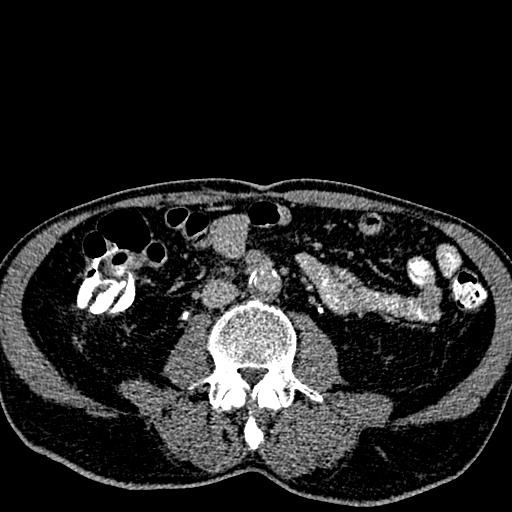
Picture 1: Axial slice of a contrast-enhanced CT (delayed phase), soft-tissue window.
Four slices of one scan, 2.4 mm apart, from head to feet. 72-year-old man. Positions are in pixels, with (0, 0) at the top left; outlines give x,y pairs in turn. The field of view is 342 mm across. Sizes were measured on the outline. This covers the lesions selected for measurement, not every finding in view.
The picture shows the outer part of the para-aortic lymph node, 0.9 × 0.8 cm; outline (228,265,233,267,235,272,234,276,224,275,222,270,223,266).
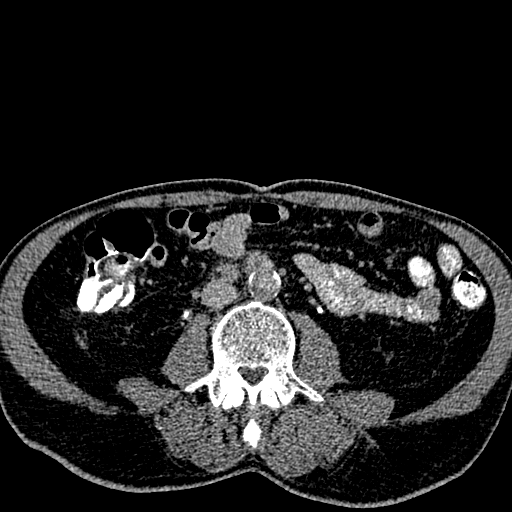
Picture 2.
The edge of the para-aortic lymph node is seen (1.2 cm in short axis); outline (228,263,234,263,238,270,238,278,233,281,229,281,223,278,220,272,220,268,222,265).
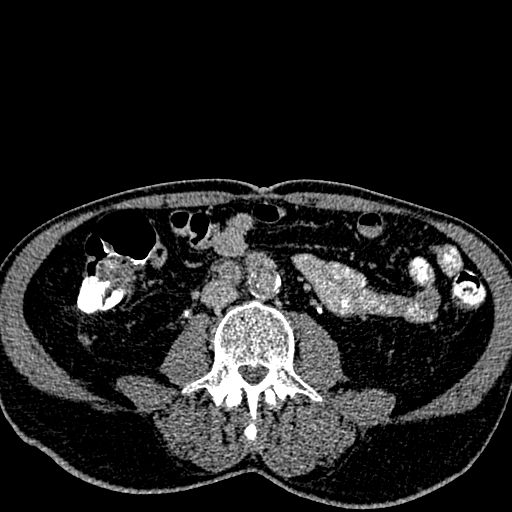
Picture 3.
A para-aortic lymph node is seen (1.6 cm in short axis); outline (227,260,232,260,239,264,242,276,239,283,232,284,223,281,218,278,217,269,221,262).
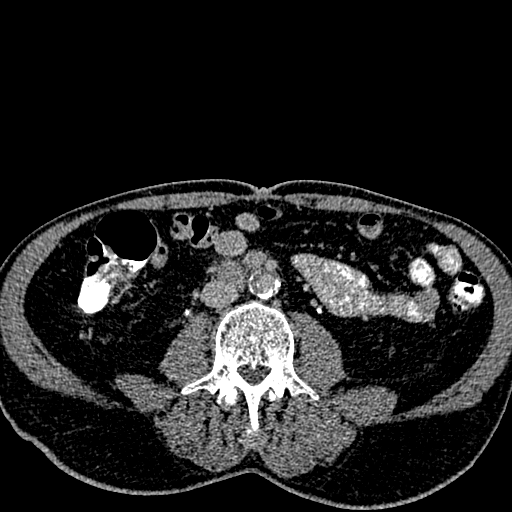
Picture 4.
Para-aortic lymph node: 2.4 × 1.7 cm; outline (225,259,234,259,241,265,245,275,244,289,237,290,216,276,216,267,220,261).